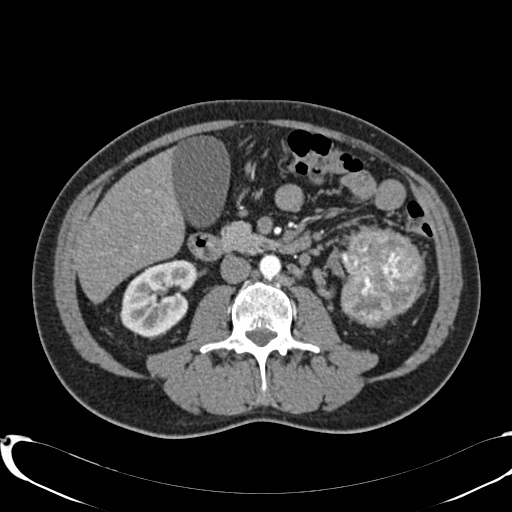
Picture 1: Arterial-phase CT, axial slice, soft-tissue window (W 400, L 40), mean of 3 thin slices. 382 mm wide.
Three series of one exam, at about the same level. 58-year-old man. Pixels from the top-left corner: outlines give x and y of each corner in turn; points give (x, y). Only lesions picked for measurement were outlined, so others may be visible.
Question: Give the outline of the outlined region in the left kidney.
Answer: <outline>379 227 387 228 414 242 424 258 426 269 424 284 417 299 390 321 382 325 371 326 348 315 342 306 341 297 344 284 349 278 346 261 351 239 362 230</outline>, 7.5 cm in long axis, mean 90 HU.
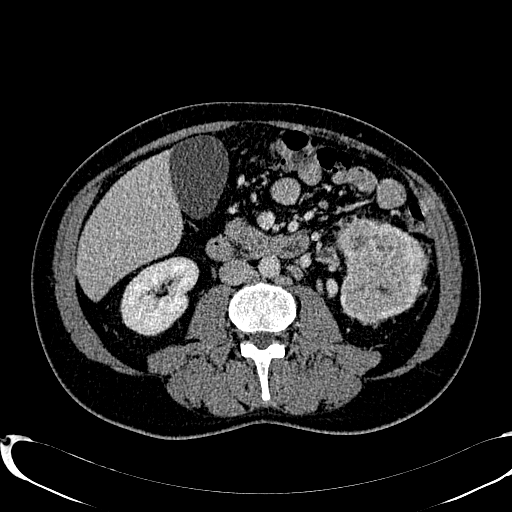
Picture 2: Venous-phase CT, axial slice, soft-tissue window (W 300, L 70). 382 mm wide.
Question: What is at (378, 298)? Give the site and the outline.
Answer: Outlined region in the left kidney, 7.9 × 7.2 cm, mean 100 HU; <outline>353 219 386 223 401 230 421 245 426 258 424 273 411 305 400 312 375 321 361 321 352 317 344 310 341 301 342 286 348 267 339 249 337 237 343 225</outline>.
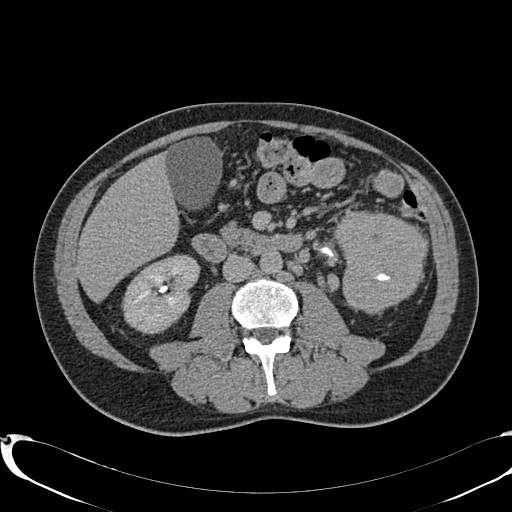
Picture 3: Axial slice of a contrast-enhanced CT (delayed phase), soft-tissue window (W 400, L 40), mean of 3 thin slices. 383 mm wide.
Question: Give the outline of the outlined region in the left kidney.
Answer: <outline>366 210 384 213 410 225 424 237 428 248 420 264 422 275 416 289 394 305 375 311 361 310 348 300 344 288 347 260 334 236 336 226 342 217</outline>, 7.7 × 7.4 cm, mean 75 HU.
Mean attenuation of the outlined region in the left kidney: 90 HU on picture 1 (arterial phase), 100 HU on picture 2 (venous phase) and 75 HU on picture 3 (delayed phase).
The tumor in the left kidney proved to be renal cell carcinoma of the clear cell type.